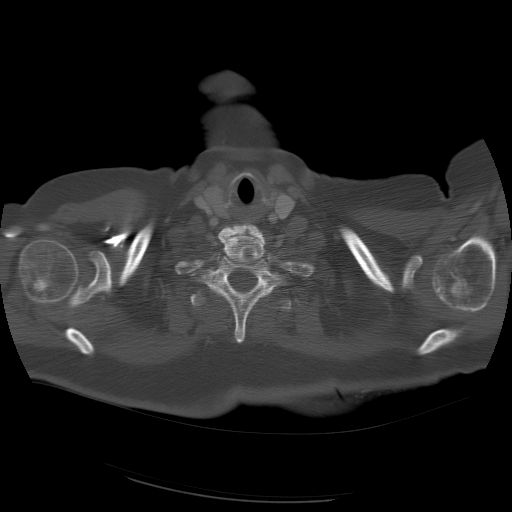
TECHNIQUE: CT, axial slice, bone window (W 1800, L 400), mean of 3 thin slices.
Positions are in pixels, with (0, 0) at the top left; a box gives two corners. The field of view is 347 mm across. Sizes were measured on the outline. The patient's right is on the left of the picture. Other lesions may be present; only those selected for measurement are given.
FINDINGS: The picture shows a lesion in the left humerus, 15 mm in long axis; box x1=452 y1=276 x2=471 y2=297.